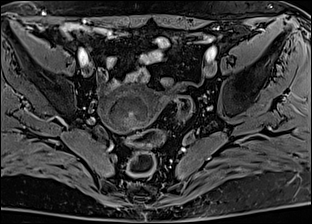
Picture 1: Post-contrast fat-suppressed T1-weighted MRI, axial slice.
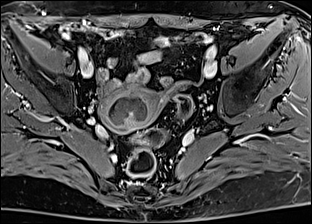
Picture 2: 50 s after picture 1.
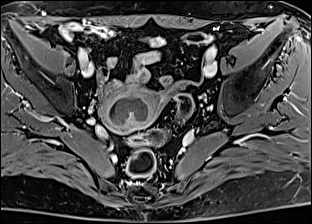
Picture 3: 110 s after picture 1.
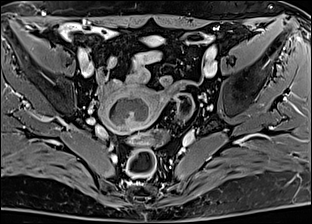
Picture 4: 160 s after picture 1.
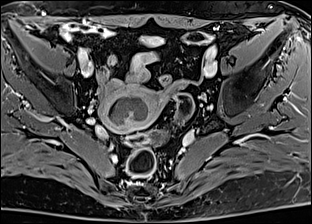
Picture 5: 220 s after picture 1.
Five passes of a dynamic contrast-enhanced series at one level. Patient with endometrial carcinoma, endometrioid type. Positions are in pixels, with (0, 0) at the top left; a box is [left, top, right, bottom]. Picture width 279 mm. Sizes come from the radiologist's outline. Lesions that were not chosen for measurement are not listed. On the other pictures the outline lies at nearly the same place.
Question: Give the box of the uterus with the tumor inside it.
Answer: Box [98, 84, 159, 133], 56 mm in long axis.
Compared with picture 1, the uterus with the tumor inside it has a signal of 1.5× on picture 2, 1.7× on picture 3, 1.7× on picture 4 and 1.7× on picture 5.